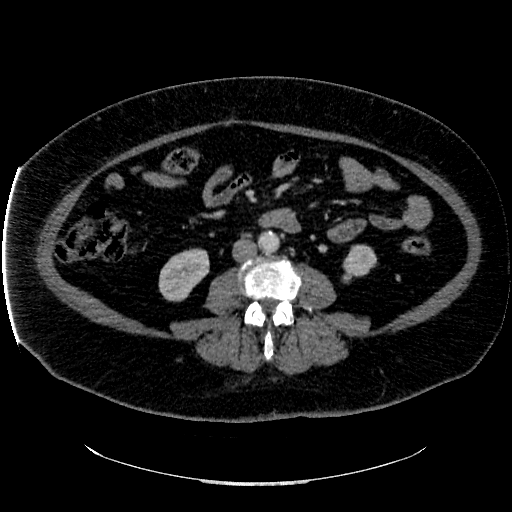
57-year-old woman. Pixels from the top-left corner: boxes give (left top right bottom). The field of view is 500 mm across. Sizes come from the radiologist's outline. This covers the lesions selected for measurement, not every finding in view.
Selected for measurement: The picture shows the edge of the mass in the left kidney, 12 × 10 mm; box (341 273 351 283).
Venous-phase CT, axial slice, soft-tissue window (W 360, L 60).